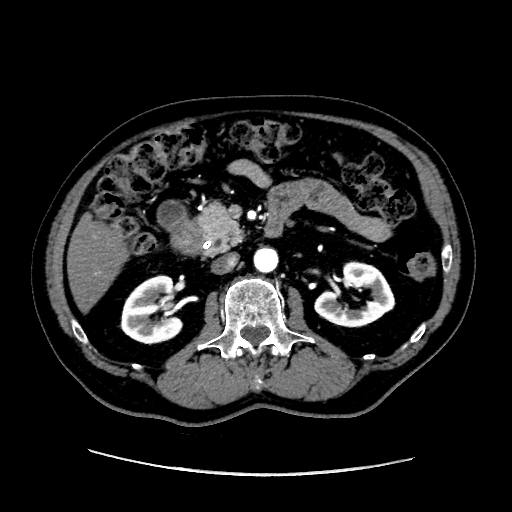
Axial slice of a contrast-enhanced CT (arterial phase), soft-tissue window.
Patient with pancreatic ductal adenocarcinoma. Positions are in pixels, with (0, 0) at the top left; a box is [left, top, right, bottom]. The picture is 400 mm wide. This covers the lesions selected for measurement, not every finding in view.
Selected for measurement:
- Mass in the head of the pancreas: 18 × 11 mm; box [189, 219, 202, 241]